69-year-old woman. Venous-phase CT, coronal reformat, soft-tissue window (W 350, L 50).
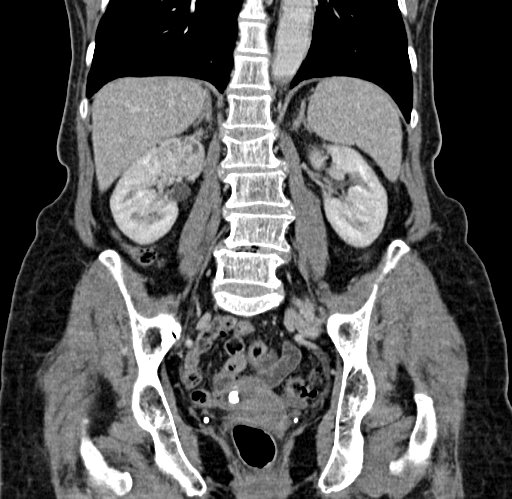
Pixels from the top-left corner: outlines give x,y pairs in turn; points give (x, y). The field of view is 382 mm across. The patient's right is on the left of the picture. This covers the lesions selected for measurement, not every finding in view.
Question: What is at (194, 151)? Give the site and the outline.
Answer: Tumor in the right kidney, 44 mm in long axis, about 100 HU; outline (196,130,204,130,202,135,198,137,202,142,203,157,198,167,194,171,184,175,171,175,163,172,163,169,157,159,160,142,166,138,185,137).
Pathology of the tumor in the right kidney: renal cell carcinoma of the clear cell type.